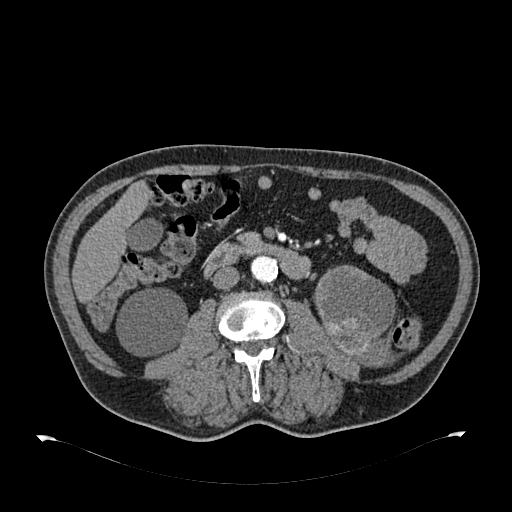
Picture 1: Arterial-phase CT, axial slice, soft-tissue window.
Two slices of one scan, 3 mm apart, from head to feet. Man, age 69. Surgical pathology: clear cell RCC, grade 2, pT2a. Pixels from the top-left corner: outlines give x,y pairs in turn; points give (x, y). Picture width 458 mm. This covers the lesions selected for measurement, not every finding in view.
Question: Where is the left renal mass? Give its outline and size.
Answer: Outline (343,265,353,266,377,278,390,290,395,311,391,323,381,334,388,349,380,364,366,366,344,353,326,330,317,310,315,293,318,281,330,269), 97 × 67 mm.
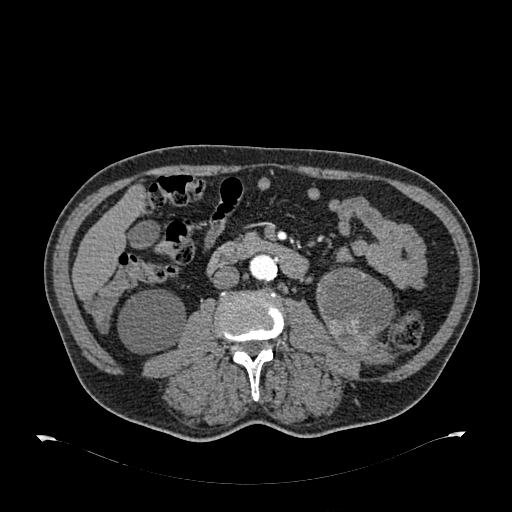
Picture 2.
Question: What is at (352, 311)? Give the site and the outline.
Answer: Left renal mass, 92 mm in long axis; outline (337,268,355,268,382,282,392,295,394,304,391,318,377,335,384,354,381,361,376,363,367,363,356,354,342,348,329,332,321,316,316,295,317,287,326,273).